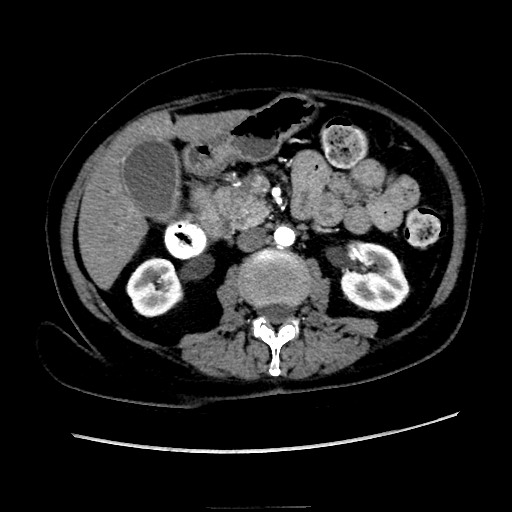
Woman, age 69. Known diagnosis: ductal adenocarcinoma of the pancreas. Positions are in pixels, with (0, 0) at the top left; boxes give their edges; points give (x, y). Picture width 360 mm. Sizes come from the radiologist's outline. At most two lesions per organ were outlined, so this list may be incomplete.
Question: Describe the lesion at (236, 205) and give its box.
Answer: Mass in the head of the pancreas, 2.8 × 2.5 cm, mean 80 HU; box (left=216, top=183, right=253, bottom=218).
Axial slice of a contrast-enhanced CT (arterial phase), soft-tissue window (W 300, L 70).